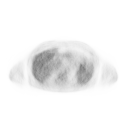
TECHNIQUE: Axial slice of a PET, inverted gray scale from SUV 0 to 5.
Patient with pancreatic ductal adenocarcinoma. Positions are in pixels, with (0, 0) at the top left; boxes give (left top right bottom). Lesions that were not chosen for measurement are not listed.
FINDINGS: A region outlined for the tumor in the tail of the pancreas is seen (mean SUV about 2.1); box (78 64 85 73).